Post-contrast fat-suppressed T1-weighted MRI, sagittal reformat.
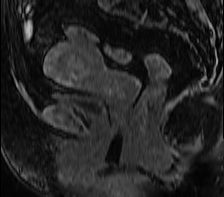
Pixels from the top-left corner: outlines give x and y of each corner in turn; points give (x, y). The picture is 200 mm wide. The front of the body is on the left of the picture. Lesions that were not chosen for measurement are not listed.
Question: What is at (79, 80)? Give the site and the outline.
Answer: Tumor-bearing uterus, 83 × 45 mm; <outline>68 36 92 43 98 47 107 66 126 72 123 76 130 83 130 93 125 97 111 97 58 84 43 71 44 58 50 47 67 39</outline>.
The tumor in the uterus proved to be endometrioid adenocarcinoma of the endometrium.